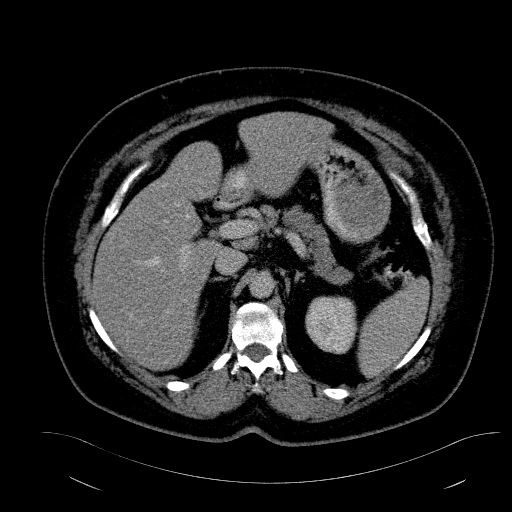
CT, axial slice, soft-tissue window (W 300, L 70).
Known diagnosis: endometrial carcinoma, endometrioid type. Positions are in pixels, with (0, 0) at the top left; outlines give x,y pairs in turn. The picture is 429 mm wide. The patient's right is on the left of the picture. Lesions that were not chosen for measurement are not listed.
The picture shows a perihepatic lymph node, 1.1 cm in short axis, mean 55 HU; outline (251,236,257,236,259,241,259,246,254,249,238,249,232,246,230,243,233,240).